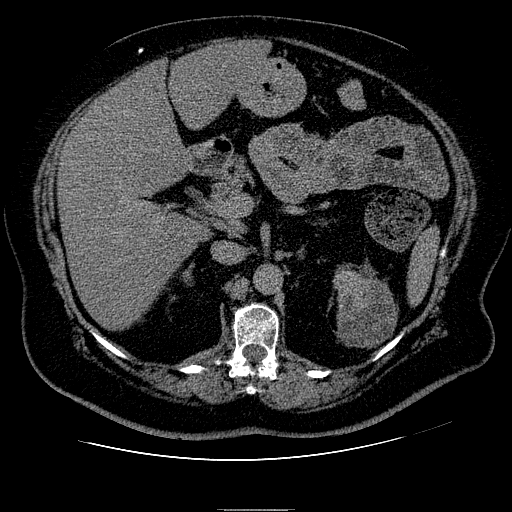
Picture 1: Delayed-phase CT, axial slice, soft-tissue window.
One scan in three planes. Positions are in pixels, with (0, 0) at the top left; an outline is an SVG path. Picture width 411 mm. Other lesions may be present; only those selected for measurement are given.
The edge of the mass in the right kidney is seen (16 × 8 mm); outline M186 271L194 277V286H188L180 275L181 272Z. The picture shows a left renal mass, 58 × 48 mm; outline M360 278H372L381 282L392 295L396 309V321L391 335L378 345L367 348H356L343 343L338 326L341 292L347 283Z.
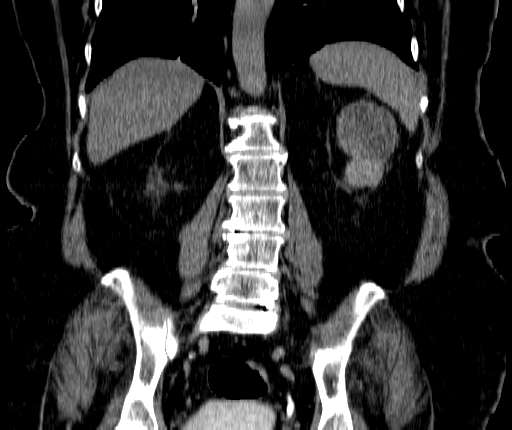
Picture 2: Coronal reformat of a contrast-enhanced CT (delayed phase), soft-tissue window.
The picture shows a left renal mass, 56 × 48 mm; outline M369 100L387 109L393 116L396 129L395 147L382 164H367L346 151L339 142L338 116L348 103Z.
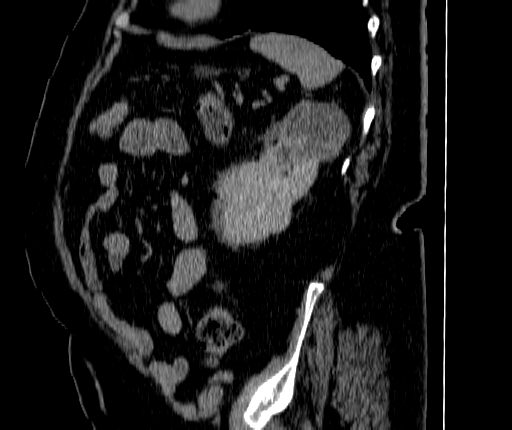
Picture 3: Sagittal reformat of a delayed-phase CT, soft-tissue window (W 300, L 70).
Left renal mass: 73 mm in long axis; outline M301 100L338 103L347 116L350 131L347 142L338 154L325 161L309 164H270L266 153L271 144L278 142V135L284 119L295 103Z.
Over the whole scan the left renal mass measures 63 × 48 mm across and 52 mm from top to bottom, about 83 mL.